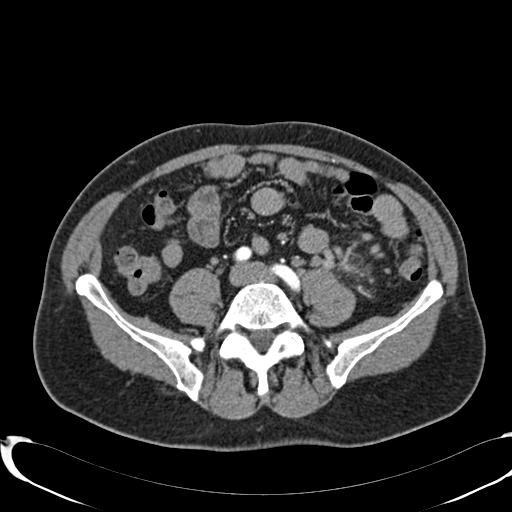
Axial slice of an arterial-phase CT, soft-tissue window (W 400, L 40), mean of 3 thin slices.
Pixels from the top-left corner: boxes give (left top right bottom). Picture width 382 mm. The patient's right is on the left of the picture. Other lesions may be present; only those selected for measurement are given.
The edge of the outlined region in the left kidney is seen (1.8 cm in long axis); box (341 261 363 276).